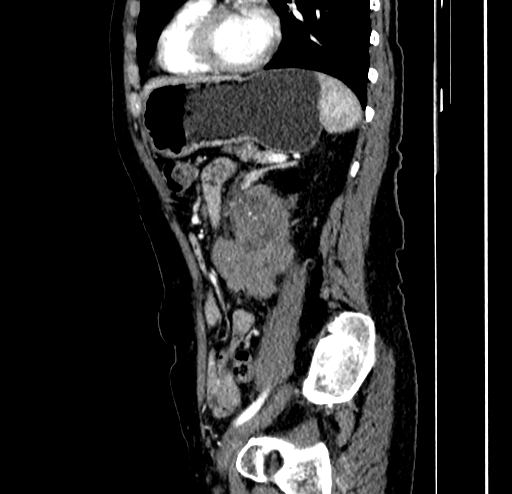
TECHNIQUE: Sagittal reformat of a contrast-enhanced CT, soft-tissue window (W 300, L 70).
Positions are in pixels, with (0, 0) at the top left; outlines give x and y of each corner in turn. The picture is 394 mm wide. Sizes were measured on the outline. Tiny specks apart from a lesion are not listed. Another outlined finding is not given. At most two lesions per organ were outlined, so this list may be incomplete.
FINDINGS: Retroperitoneal mass: 8.5 cm in long axis; <outline>253 186 268 186 270 190 275 192 275 197 286 204 283 205 283 213 290 235 293 238 286 243 295 251 293 258 295 262 291 266 278 268 271 276 274 290 249 294 245 293 247 290 232 288 219 275 214 264 214 243 216 241 229 241 235 237 232 231 235 221 229 204 237 200 243 191</outline>.